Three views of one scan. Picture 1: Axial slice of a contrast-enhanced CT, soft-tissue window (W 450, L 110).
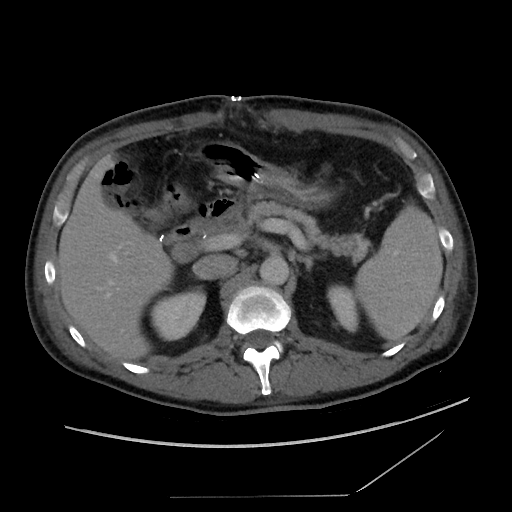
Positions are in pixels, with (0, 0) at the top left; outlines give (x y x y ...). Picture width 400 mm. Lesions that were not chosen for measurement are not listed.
Perihepatic lymph node: 1.7 cm in short axis; outline (190 242 198 248 199 253 198 257 187 264 182 264 176 262 171 256 172 246 178 243).
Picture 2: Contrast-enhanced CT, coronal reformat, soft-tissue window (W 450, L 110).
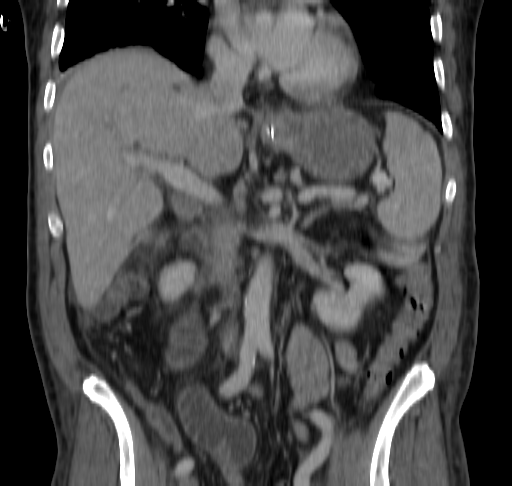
Perihepatic lymph node: 2.1 cm in short axis; outline (170 192 185 192 199 202 203 209 194 218 192 222 183 223 175 216 171 203).
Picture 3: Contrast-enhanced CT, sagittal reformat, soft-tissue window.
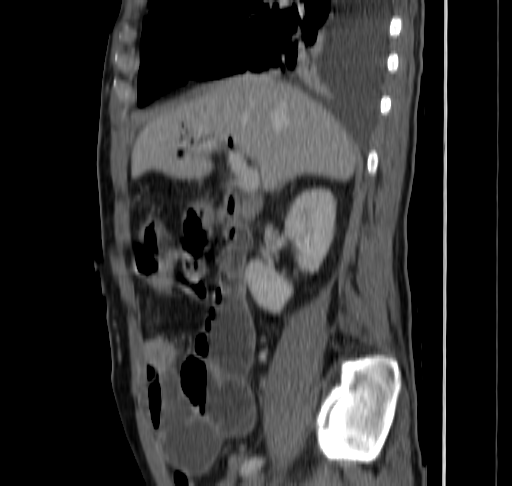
The picture shows a perihepatic lymph node, 1.9 cm in short axis; outline (246 192 261 192 264 196 264 202 259 213 251 222 241 222 242 195).
In three dimensions the perihepatic lymph node is 2.4 × 1.7 × 2.5 cm (long axis, short axis, height), with a volume near 5.6 mL.